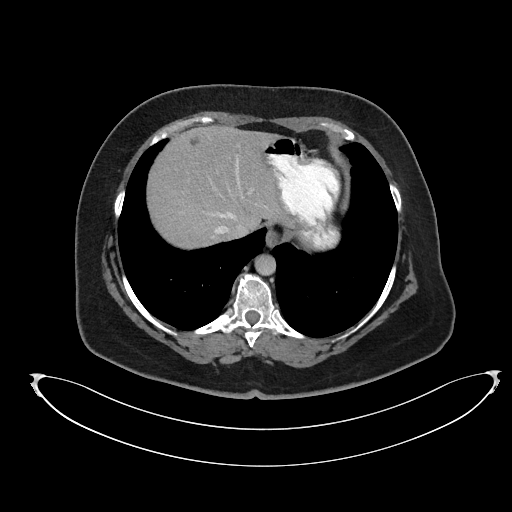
Venous-phase CT, axial slice, soft-tissue window (W 400, L 50), mean of 3 thin slices.
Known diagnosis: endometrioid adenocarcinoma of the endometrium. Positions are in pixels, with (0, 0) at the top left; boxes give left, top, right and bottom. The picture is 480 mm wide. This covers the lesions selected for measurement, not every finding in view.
- Lesion in the liver: 11 × 7 mm, mean 35 HU; <box>189 136 199 145</box>